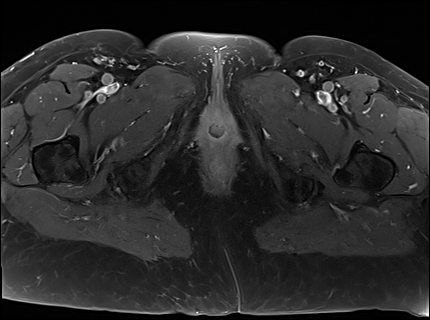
Picture 1: Axial slice of a post-contrast fat-suppressed T1-weighted MRI.
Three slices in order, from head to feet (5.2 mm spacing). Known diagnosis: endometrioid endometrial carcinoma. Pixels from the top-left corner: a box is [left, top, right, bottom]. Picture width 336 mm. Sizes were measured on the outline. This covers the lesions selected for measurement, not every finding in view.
FINDINGS: Edge of the right inguinal lymph node: 0.9 × 0.5 cm; box [92, 57, 102, 64].
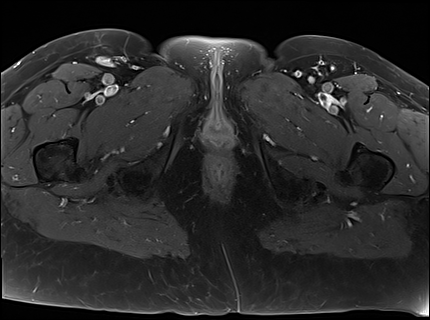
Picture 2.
FINDINGS: Right inguinal lymph node: 1.6 × 0.8 cm; box [96, 56, 114, 66].
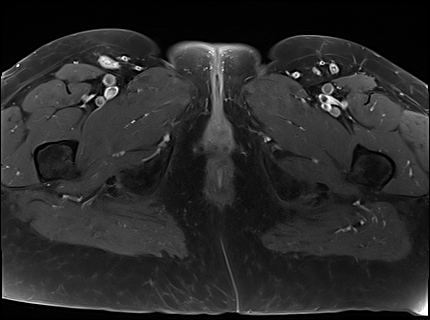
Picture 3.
FINDINGS: Right inguinal lymph node: 1.9 × 1.0 cm; box [98, 55, 120, 68].